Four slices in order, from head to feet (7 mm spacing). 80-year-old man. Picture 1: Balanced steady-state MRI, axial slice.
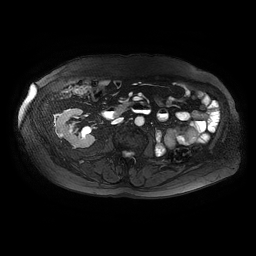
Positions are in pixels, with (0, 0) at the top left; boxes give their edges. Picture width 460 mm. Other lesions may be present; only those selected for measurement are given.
- Outlined region in the right kidney: box (left=70, top=135, right=80, bottom=146)
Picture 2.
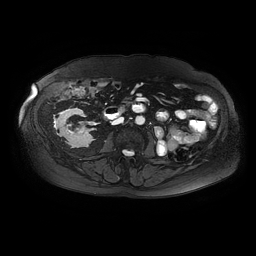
- Outlined region in the right kidney: box (left=68, top=135, right=86, bottom=147)
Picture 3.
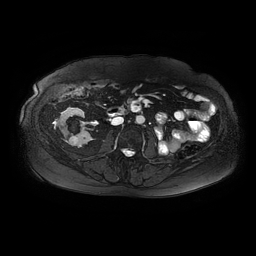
- Outlined region in the right kidney: box (left=68, top=134, right=84, bottom=145)
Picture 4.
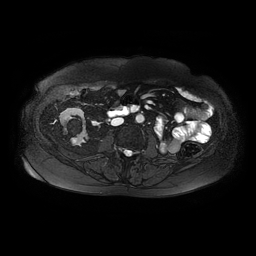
- Outlined region in the right kidney: box (left=70, top=136, right=82, bottom=144)